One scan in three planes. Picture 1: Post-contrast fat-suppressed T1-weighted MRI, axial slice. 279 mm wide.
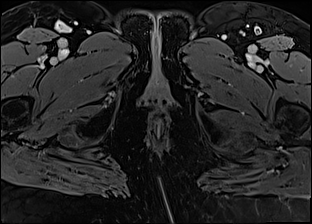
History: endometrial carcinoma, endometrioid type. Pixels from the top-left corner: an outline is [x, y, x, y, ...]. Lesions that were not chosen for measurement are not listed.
FINDINGS: A right inguinal lymph node is seen (18 × 11 mm); outline [58, 18, 71, 27, 71, 32, 65, 33, 58, 32, 55, 30, 55, 22].
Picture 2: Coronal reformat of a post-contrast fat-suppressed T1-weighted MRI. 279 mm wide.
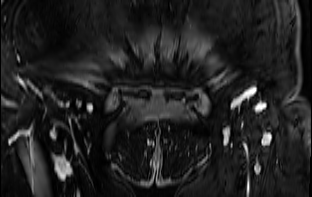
FINDINGS: Right inguinal lymph node: 25 × 14 mm; outline [55, 154, 63, 155, 70, 164, 71, 174, 65, 180, 60, 180, 55, 169, 53, 156].
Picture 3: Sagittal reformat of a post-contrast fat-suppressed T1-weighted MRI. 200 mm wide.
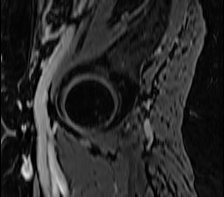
FINDINGS: Right inguinal lymph node: 12 mm in short axis; outline [29, 155, 32, 167, 32, 176, 30, 180, 26, 180, 20, 173, 20, 170, 24, 159].
Over the whole scan the right inguinal lymph node measures 18 × 11 mm across and 24 mm from top to bottom, about 2.1 mL.